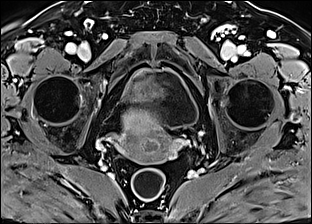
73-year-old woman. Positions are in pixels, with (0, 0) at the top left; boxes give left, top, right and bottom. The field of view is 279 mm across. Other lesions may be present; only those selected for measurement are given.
FINDINGS: The outer part of the tumor in the uterus is seen (16 mm in long axis); <box>132 121 147 136</box>.
Post-contrast fat-suppressed T1-weighted MRI, oblique axial slice.